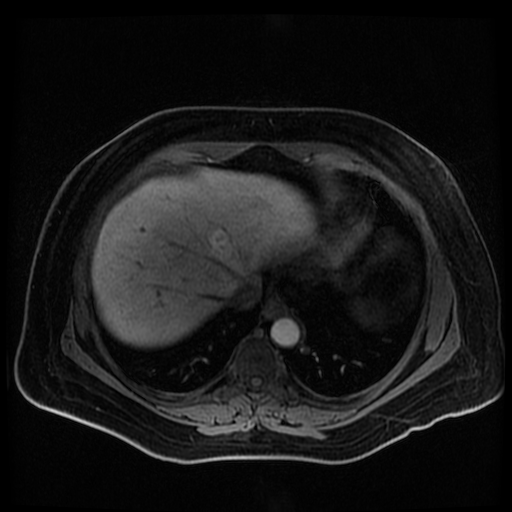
Post-contrast fat-suppressed T1-weighted MRI, axial slice.
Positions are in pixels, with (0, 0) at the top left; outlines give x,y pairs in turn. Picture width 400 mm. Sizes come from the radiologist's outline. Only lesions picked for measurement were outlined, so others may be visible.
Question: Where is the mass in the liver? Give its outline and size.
Answer: Outline (217,229,222,229,225,231,232,246,231,253,226,255,220,255,214,252,209,244,210,235), 22 × 17 mm.